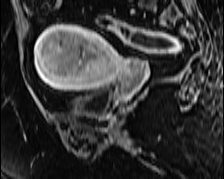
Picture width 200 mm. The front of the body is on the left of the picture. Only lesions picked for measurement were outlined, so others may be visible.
Uterus (wall and tumor together): 96 × 63 mm.
The tumor in the uterus proved to be endometrial carcinoma, endometrioid type.
Sagittal reformat of a post-contrast fat-suppressed T1-weighted MRI.